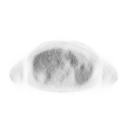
Axial slice of a PET, inverted gray scale from SUV 0 to 5.
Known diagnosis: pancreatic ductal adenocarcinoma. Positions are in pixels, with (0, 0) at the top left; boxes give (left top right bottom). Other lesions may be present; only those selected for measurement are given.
[{"finding": "edge of the region outlined for the pancreatic tail mass", "details": "mean SUV about 2.0", "box": "(80 64 84 69)"}]